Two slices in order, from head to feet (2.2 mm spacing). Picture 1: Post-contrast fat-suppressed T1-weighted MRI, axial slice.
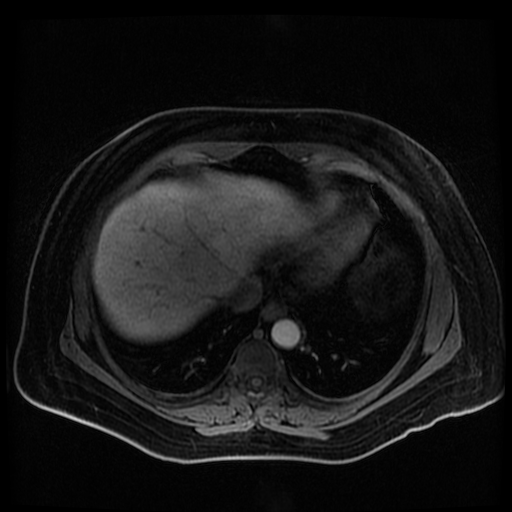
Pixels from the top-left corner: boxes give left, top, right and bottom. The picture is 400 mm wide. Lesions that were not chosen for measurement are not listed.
[{"finding": "edge of the hepatic mass", "details": "14 × 12 mm", "box": "<box>214 235 230 250</box>"}]
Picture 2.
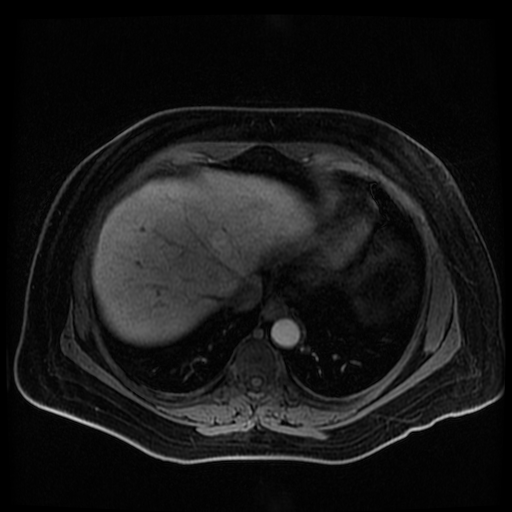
[{"finding": "hepatic mass", "details": "20 mm in long axis", "box": "<box>211 230 232 253</box>"}]